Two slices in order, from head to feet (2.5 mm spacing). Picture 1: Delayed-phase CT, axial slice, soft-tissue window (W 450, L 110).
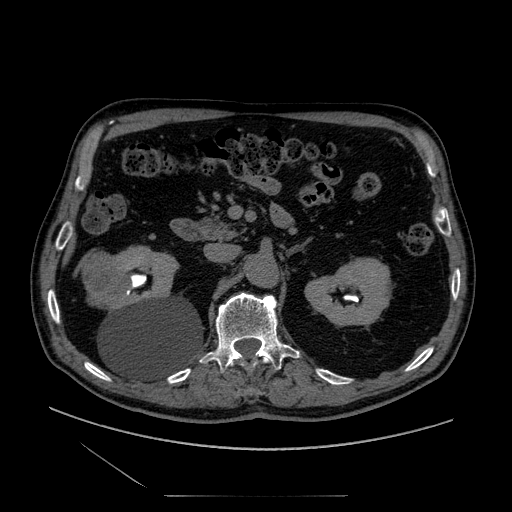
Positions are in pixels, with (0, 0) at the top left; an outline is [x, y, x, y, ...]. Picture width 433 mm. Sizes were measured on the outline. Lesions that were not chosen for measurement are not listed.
FINDINGS: A right renal mass is seen (4.8 cm in long axis); outline [98, 251, 112, 255, 130, 280, 130, 288, 122, 298, 101, 307, 87, 303, 81, 270, 84, 259].
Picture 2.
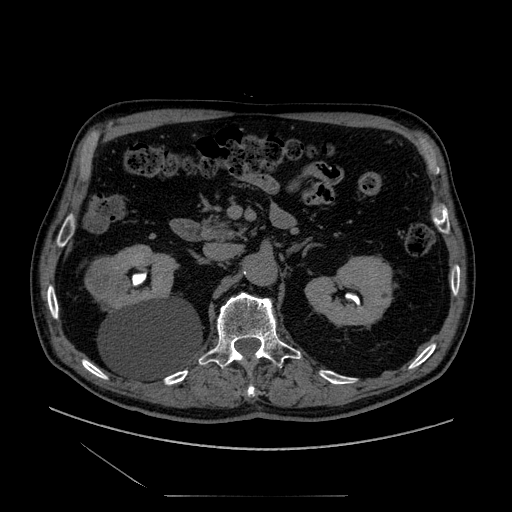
FINDINGS: The picture shows a right renal mass, 4.0 × 3.9 cm; outline [101, 257, 107, 257, 113, 259, 130, 282, 121, 297, 108, 303, 99, 303, 93, 299, 87, 289, 84, 278, 89, 265].
IMPRESSION: The right renal mass proved to be clear cell RCC.